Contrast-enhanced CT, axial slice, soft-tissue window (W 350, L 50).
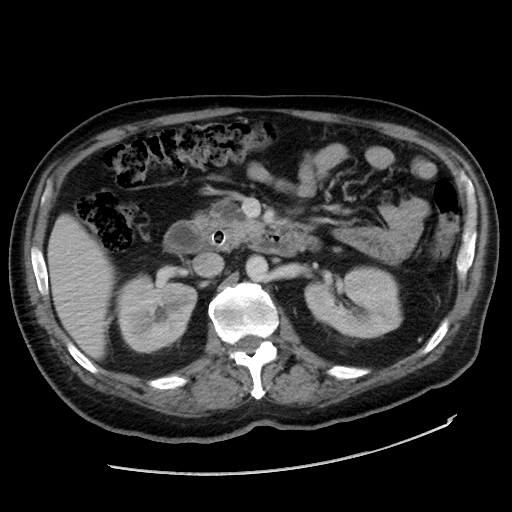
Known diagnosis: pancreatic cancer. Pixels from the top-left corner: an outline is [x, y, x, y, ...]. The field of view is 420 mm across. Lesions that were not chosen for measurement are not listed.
Selected for measurement:
- Lesion in the pancreas: 28 × 17 mm, mean 15 HU; outline [220, 203, 236, 203, 239, 204, 246, 214, 246, 218, 245, 219, 241, 220, 235, 219, 230, 222, 225, 222, 222, 220, 221, 215, 215, 211, 215, 205]